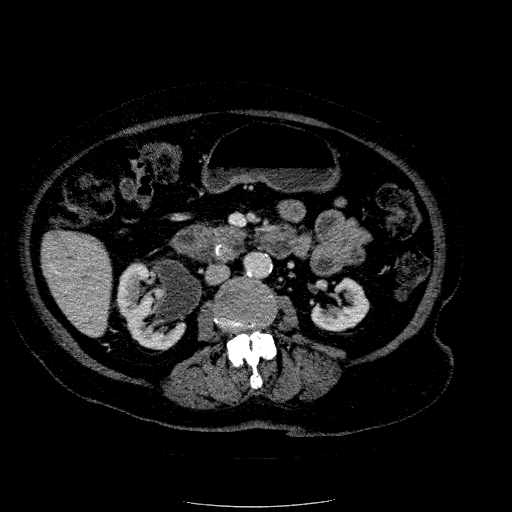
Picture 1: Axial slice of a contrast-enhanced CT, soft-tissue window.
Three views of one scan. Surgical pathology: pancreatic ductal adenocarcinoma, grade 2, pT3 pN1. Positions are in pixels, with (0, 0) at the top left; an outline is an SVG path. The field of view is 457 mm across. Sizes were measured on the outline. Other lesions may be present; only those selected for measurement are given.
- Tumor in the head of the pancreas: 21 × 19 mm; outline M233 234L243 235L246 239L245 252L239 254H232L225 247V238Z
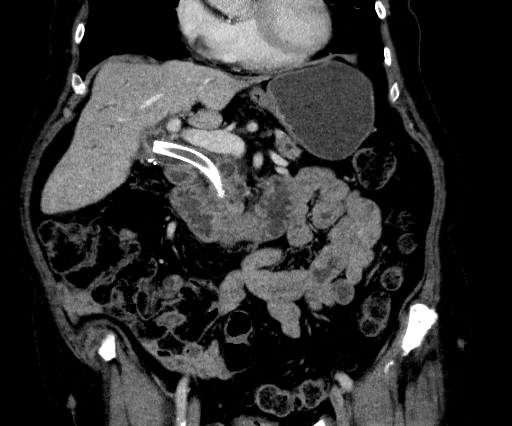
Picture 2: Coronal reformat of a contrast-enhanced CT, soft-tissue window.
- Tumor in the head of the pancreas: 23 × 19 mm; outline M234 184H245L248 187L246 191L248 193V196L246 198L245 202L244 203H232L228 201L225 198L228 193L229 190Z
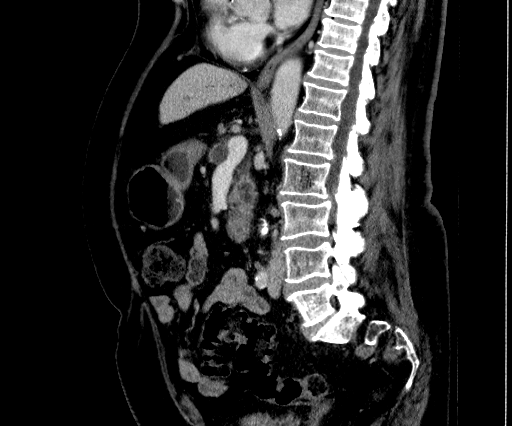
Picture 3: Contrast-enhanced CT, sagittal reformat, soft-tissue window.
- Tumor in the head of the pancreas: 26 × 18 mm; outline M239 184H252L250 191L256 194L255 198L245 203H230L237 195Z
In three dimensions the tumor in the head of the pancreas is 23 × 19 mm across and 18 mm from top to bottom, with a volume near 3.9 mL.